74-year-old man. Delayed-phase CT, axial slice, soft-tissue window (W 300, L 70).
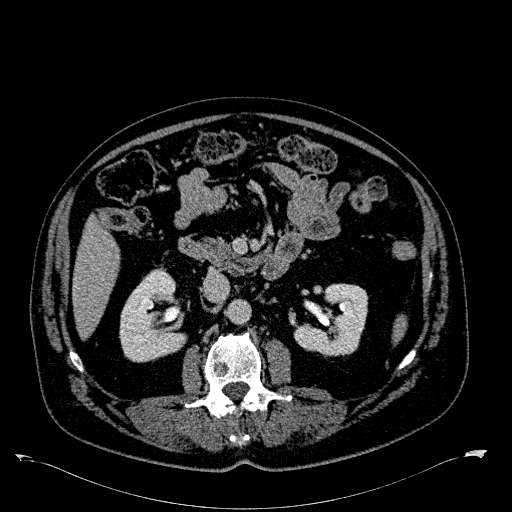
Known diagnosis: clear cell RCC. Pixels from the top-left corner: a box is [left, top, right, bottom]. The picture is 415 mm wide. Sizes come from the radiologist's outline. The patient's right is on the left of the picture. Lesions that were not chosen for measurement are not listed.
FINDINGS: Small part of the right renal mass: box [157, 280, 160, 283].